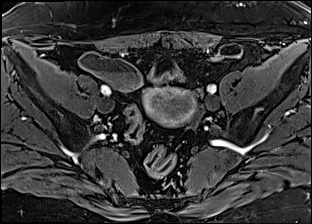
Picture 1: Axial slice of a post-contrast fat-suppressed T1-weighted MRI.
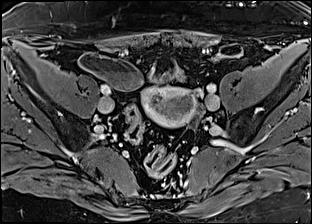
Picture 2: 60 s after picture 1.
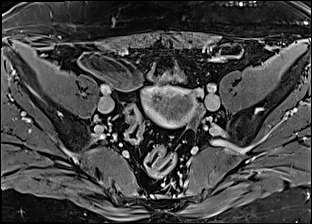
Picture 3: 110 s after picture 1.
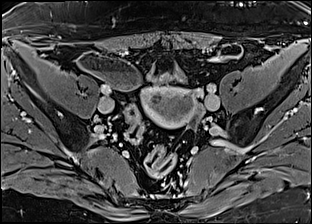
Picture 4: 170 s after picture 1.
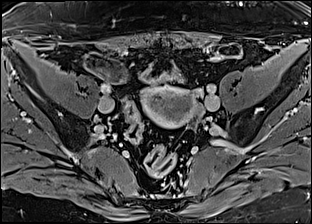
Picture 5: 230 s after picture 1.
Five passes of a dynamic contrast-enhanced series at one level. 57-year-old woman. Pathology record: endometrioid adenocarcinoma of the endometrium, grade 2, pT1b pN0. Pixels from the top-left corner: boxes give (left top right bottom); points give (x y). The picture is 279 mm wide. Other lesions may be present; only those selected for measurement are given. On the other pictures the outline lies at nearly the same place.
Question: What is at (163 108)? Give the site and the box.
Answer: Uterus (wall and tumor together), 52 × 38 mm; box (140 86 195 128).
Signal of the uterus (wall and tumor together), relative to picture 1: 1.2× on picture 2, 1.2× on picture 3, 1.2× on picture 4 and 1.2× on picture 5.